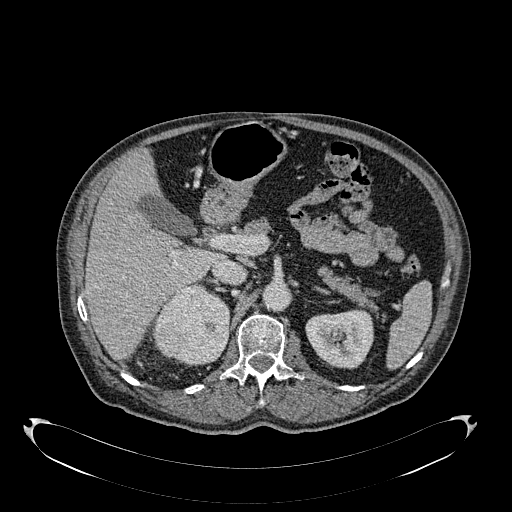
Picture 1: Venous-phase CT, axial slice, soft-tissue window.
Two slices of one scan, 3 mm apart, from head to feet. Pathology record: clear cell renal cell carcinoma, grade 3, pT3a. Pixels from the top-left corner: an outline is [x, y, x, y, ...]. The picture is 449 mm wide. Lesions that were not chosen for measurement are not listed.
| Finding | Details | Position |
|---|---|---|
| Edge of the mass in the right kidney | 4.2 × 2.1 cm | outline [162, 312, 169, 312, 174, 318, 175, 336, 180, 348, 180, 354, 175, 357, 165, 355, 155, 343, 153, 331, 154, 322, 157, 316] |
| Tumor in the right kidney | 6.2 × 4.5 cm | outline [198, 294, 209, 294, 222, 300, 228, 310, 226, 339, 217, 357, 196, 363, 189, 360, 183, 350, 176, 329, 181, 306, 187, 300] |
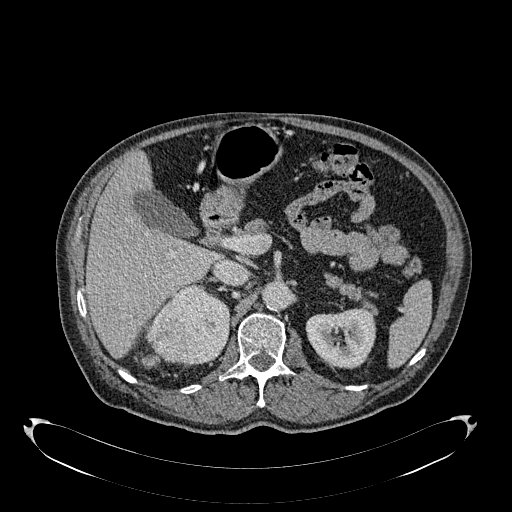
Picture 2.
| Finding | Details | Position |
|---|---|---|
| Mass in the right kidney | 6.3 × 3.8 cm | outline [177, 302, 180, 308, 178, 331, 185, 357, 178, 362, 164, 361, 147, 367, 143, 365, 143, 358, 153, 350, 147, 338, 147, 328, 166, 304] |
| Tumor in the right kidney | 5.8 × 4.3 cm | outline [198, 296, 208, 296, 219, 300, 225, 307, 228, 316, 228, 328, 222, 349, 216, 357, 206, 361, 197, 360, 191, 355, 180, 329, 181, 312, 185, 303] |